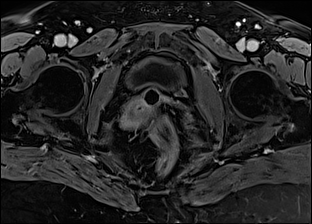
Axial slice of a post-contrast fat-suppressed T1-weighted MRI.
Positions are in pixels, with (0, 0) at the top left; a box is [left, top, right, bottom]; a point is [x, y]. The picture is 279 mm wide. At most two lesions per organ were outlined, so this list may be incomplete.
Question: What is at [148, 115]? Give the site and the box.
Answer: Edge of the uterus, 37 × 28 mm; box [118, 96, 157, 130].